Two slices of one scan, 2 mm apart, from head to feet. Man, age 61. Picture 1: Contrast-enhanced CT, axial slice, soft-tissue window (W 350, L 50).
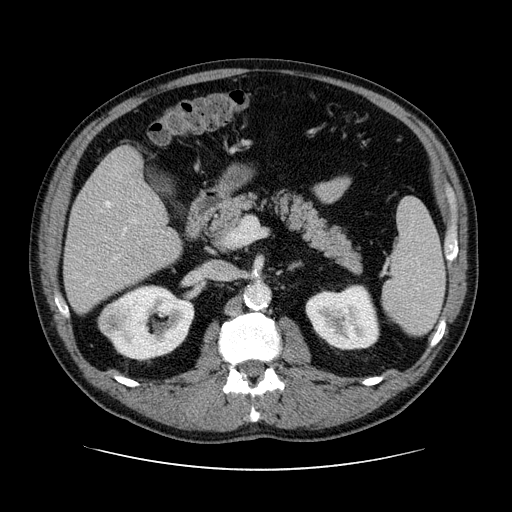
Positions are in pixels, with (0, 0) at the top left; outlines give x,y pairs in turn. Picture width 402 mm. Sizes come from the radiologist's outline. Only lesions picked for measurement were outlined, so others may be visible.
- Right renal mass: 27 × 23 mm, about 105 HU; outline (111,304,123,305,129,312,129,321,127,326,117,335,112,336,107,335,100,328,99,319,100,314,106,306)
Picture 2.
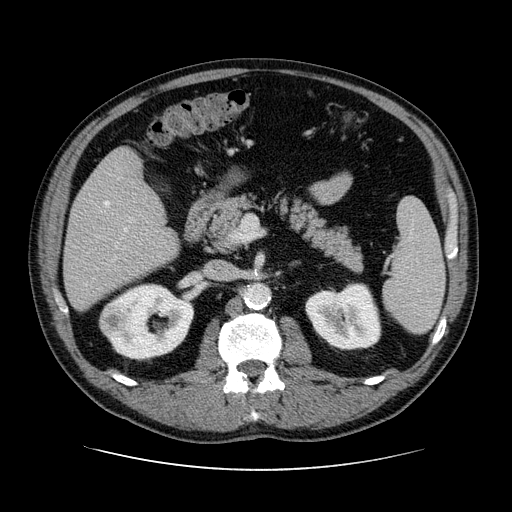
- Right renal mass: 27 × 23 mm, averaging 100 HU; outline (112,304,119,304,125,306,129,313,128,324,121,333,116,335,108,335,103,333,100,328,99,322,101,313,107,306)
Tissue diagnosis of the right renal mass: renal cell carcinoma of the clear cell type.